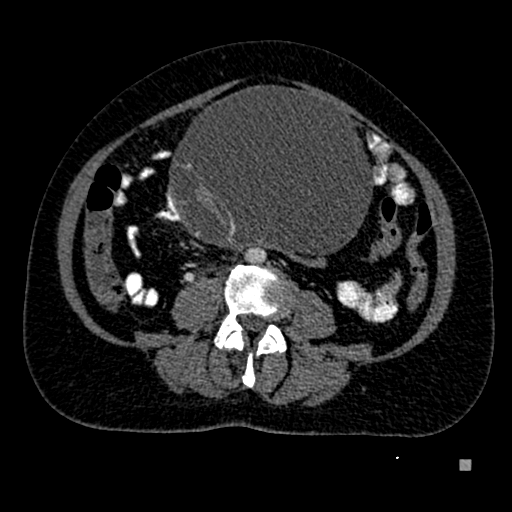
Picture 1: Axial slice of a contrast-enhanced CT (venous phase), soft-tissue window.
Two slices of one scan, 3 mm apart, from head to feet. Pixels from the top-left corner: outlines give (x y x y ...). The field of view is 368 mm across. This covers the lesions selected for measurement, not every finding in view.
FINDINGS: Tumor-bearing uterus: 145 × 116 mm; outline (278 85 310 93 344 112 355 129 364 152 371 190 363 220 351 239 330 252 311 254 265 245 231 247 206 240 189 230 175 210 171 197 171 177 176 150 202 109 240 90).
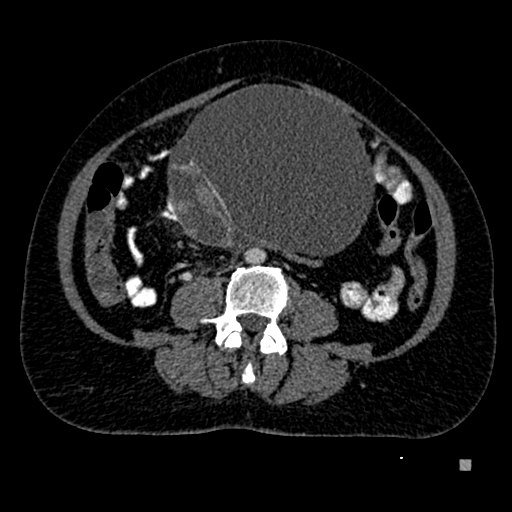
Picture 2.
FINDINGS: Tumor-bearing uterus: 149 × 120 mm; outline (279 84 310 92 346 112 358 129 367 153 373 185 373 196 365 222 352 242 333 254 316 256 265 245 233 249 197 239 187 232 172 211 168 198 168 177 172 152 201 108 235 90 254 85).
IMPRESSION: The tumor in the uterus proved to be endometrial carcinoma, endometrioid type.